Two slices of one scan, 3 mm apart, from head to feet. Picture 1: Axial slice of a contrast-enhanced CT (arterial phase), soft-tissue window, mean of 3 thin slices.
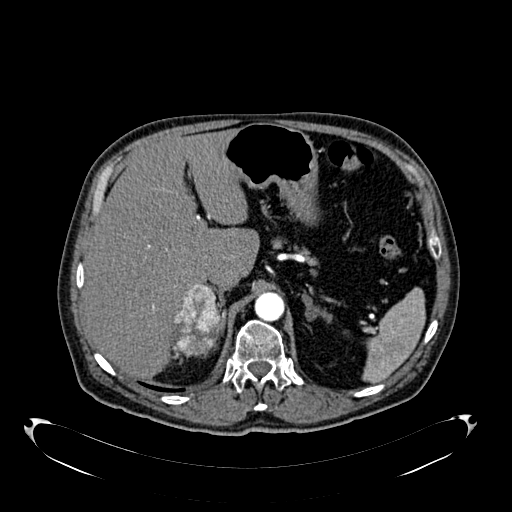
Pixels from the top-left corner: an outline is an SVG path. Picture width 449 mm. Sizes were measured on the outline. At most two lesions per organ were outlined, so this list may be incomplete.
- Right renal mass: 66 × 42 mm; outline M205 283L212 289L216 300L220 323L219 336L209 352L204 355L190 356L180 352L173 338V322L184 294L193 285Z
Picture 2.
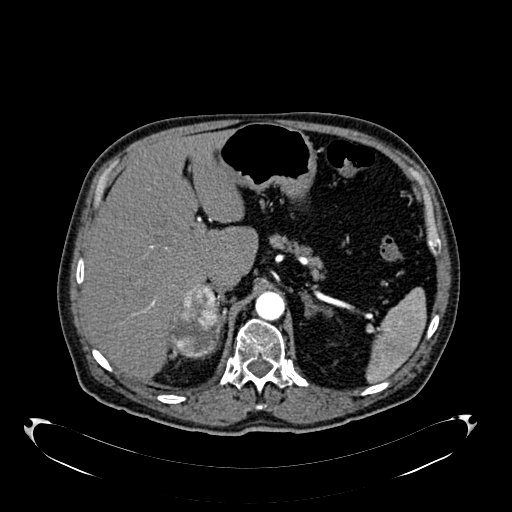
- Right renal mass: 68 mm in long axis; outline M203 283L211 287L214 294L220 320V339L211 355L195 359L182 355L173 349L169 340L173 313L182 296L191 286Z
Pathology of the right renal mass: clear cell RCC.